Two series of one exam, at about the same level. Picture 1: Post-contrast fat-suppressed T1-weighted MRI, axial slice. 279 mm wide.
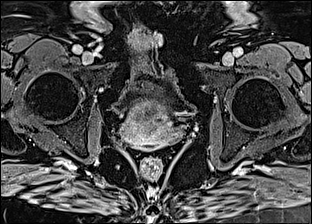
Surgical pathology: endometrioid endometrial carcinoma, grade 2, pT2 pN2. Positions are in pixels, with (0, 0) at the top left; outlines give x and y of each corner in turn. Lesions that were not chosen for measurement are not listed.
Uterus: 6.0 × 4.6 cm; <outline>142 101 153 101 162 105 173 125 186 127 181 140 151 151 125 144 120 132 132 107</outline>.
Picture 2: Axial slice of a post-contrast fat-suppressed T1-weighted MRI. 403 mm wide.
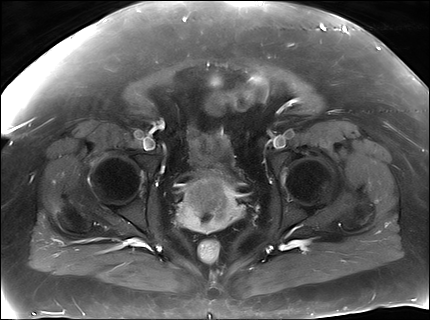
The picture shows the uterus (wall and tumor together), 9.5 × 5.3 cm; <outline>199 133 214 133 223 136 227 142 227 163 234 196 235 212 230 222 219 230 195 232 188 229 178 215 179 203 193 181 193 169 188 157 187 142 191 135</outline>.